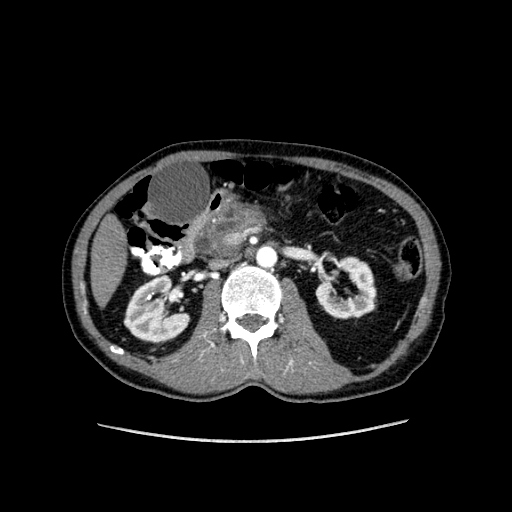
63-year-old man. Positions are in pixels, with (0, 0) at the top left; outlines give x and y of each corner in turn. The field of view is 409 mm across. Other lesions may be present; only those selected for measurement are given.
Outer part of the pancreatic mass: 28 × 11 mm; <outline>241 245 244 245 244 249 233 258 212 257 212 251 218 246 236 248</outline>. Mass in the pancreas: 26 × 21 mm; <outline>225 192 232 192 244 196 246 201 246 205 245 209 236 215 219 216 217 216 216 211</outline>.
Axial slice of a contrast-enhanced CT (arterial phase), soft-tissue window (W 350, L 50).